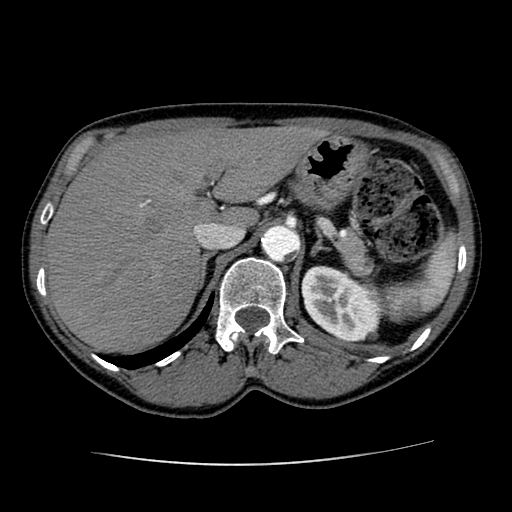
Picture 1: Contrast-enhanced CT, axial slice, soft-tissue window (W 400, L 90).
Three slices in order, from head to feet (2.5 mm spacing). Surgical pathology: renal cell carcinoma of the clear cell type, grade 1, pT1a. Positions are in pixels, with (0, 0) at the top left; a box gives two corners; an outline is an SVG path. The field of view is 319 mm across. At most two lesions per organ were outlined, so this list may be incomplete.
[{"finding": "edge of the tumor in the left kidney", "details": "9 × 8 mm", "box": "x1=405 y1=299 x2=417 y2=311"}]
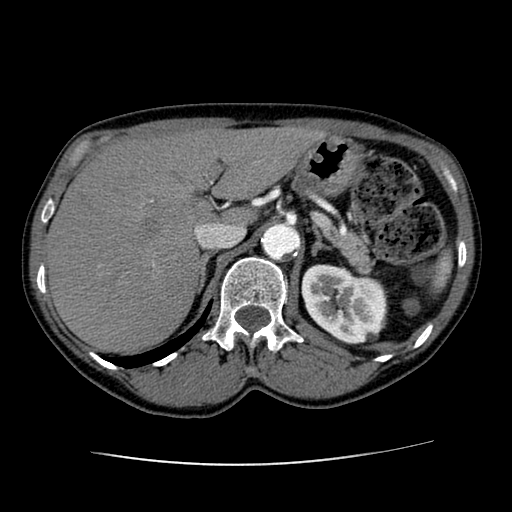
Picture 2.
[{"finding": "outer part of the tumor in the left kidney (part 1 of 2)", "details": "14 × 11 mm", "outline": "M416 296L420 304L419 311L417 314L409 316L405 314L403 309V301L406 298Z"}, {"finding": "outer part of the tumor in the left kidney (part 2 of 2)", "details": "18 × 14 mm", "outline": "M423 262H431L435 264L436 269L429 283L425 284L413 283L410 275L413 266Z"}]
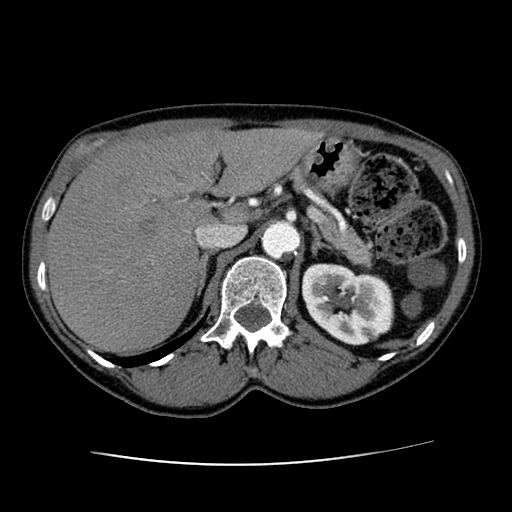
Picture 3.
[{"finding": "tumor in the left kidney", "details": "40 × 25 mm", "outline": "M417 259L437 260L446 268L445 281L439 286H427L421 290V311L416 317H408L402 313L400 305L401 299L413 288L408 279L407 268Z"}]